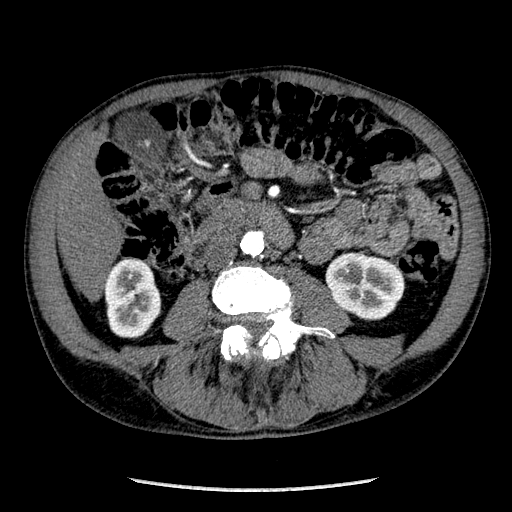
Contrast-enhanced CT (arterial phase), axial slice, soft-tissue window (W 300, L 70).
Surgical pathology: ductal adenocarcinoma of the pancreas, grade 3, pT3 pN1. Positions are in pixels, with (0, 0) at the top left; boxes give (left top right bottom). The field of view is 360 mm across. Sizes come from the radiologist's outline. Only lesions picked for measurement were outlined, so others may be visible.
[{"finding": "mass in the head of the pancreas", "details": "36 × 23 mm, mean 55 HU", "box": "(211 198 261 232)"}]